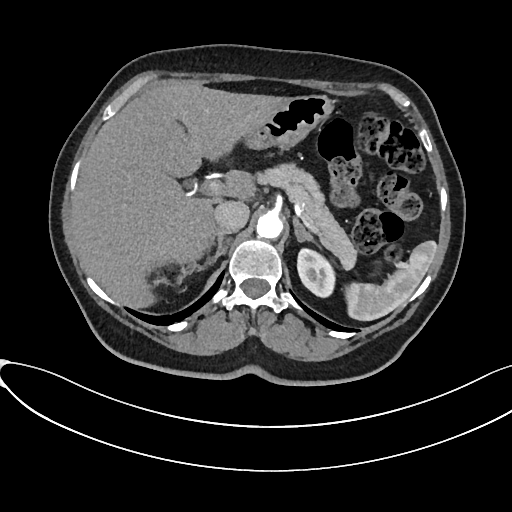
Picture 1: Axial slice of a contrast-enhanced CT (arterial phase), soft-tissue window (W 400, L 40).
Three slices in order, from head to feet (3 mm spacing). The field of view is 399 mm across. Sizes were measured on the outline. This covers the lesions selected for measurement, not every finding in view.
Measured lesion:
- Left adrenal lesion: 1.3 × 0.9 cm, mean 45 HU
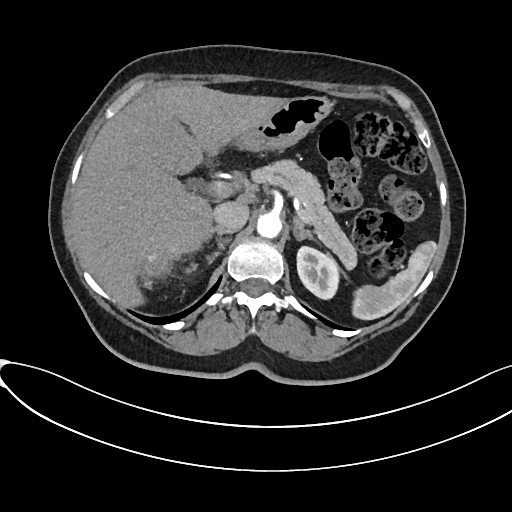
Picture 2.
- Outer part of the right renal mass: 2.9 cm in long axis
- Left adrenal lesion: 1.3 × 0.9 cm, about 50 HU
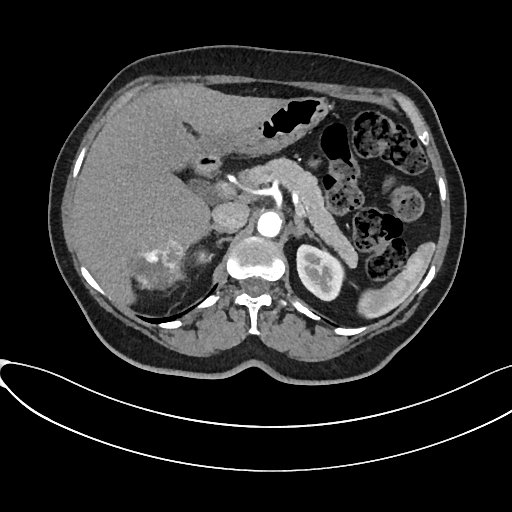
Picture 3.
- Right renal mass: 4.7 × 3.8 cm, about 60 HU
- Left adrenal lesion: 1.1 cm in long axis, about 70 HU
Tissue diagnosis of the right renal mass: renal cell carcinoma of the clear cell type.